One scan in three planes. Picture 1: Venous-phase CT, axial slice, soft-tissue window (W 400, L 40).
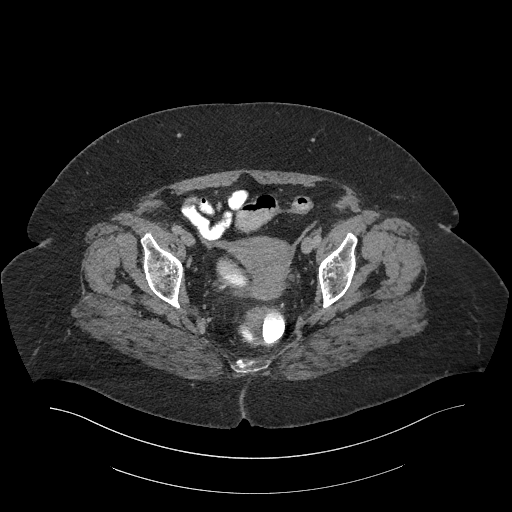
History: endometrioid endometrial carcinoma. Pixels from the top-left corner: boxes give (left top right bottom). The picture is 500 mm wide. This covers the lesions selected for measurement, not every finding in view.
FINDINGS: The picture shows the uterus (wall and tumor together), 72 × 65 mm; box (228 236 293 299).
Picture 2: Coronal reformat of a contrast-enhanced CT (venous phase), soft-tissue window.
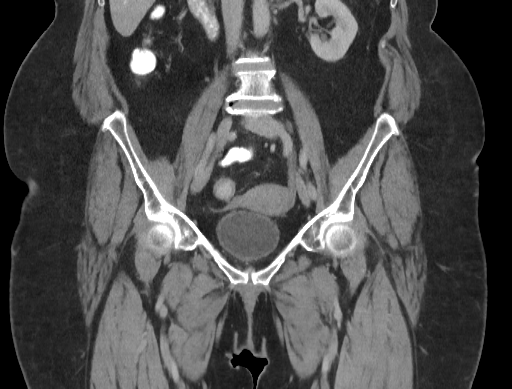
FINDINGS: The uterus (wall and tumor together) is seen (66 × 34 mm); box (230 183 295 216).
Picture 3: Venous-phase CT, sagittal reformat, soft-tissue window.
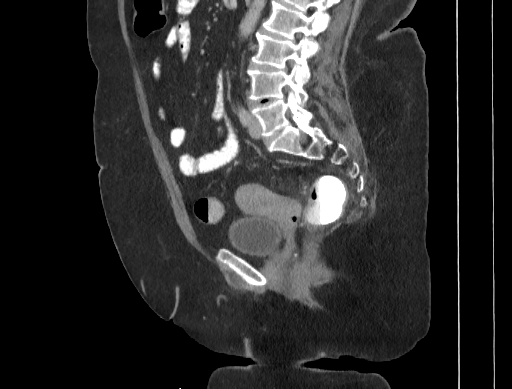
FINDINGS: Uterus (wall and tumor together): 68 mm in long axis; box (235 183 300 223).
In three dimensions the uterus (wall and tumor together) is 72 × 65 × 40 mm (long axis, short axis, height), with a volume near 62 mL.